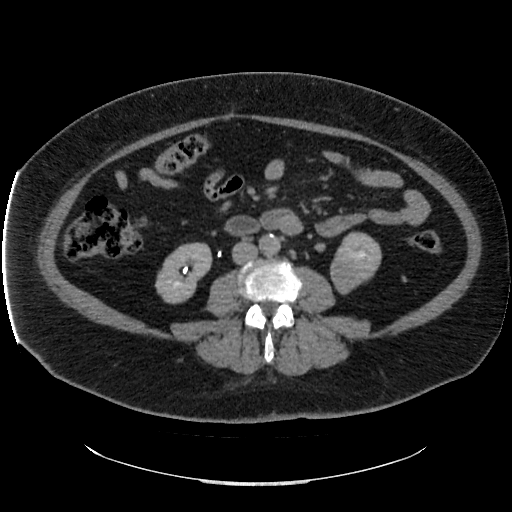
Picture 1: Axial slice of a delayed-phase CT, soft-tissue window (W 400, L 40), mean of 3 thin slices.
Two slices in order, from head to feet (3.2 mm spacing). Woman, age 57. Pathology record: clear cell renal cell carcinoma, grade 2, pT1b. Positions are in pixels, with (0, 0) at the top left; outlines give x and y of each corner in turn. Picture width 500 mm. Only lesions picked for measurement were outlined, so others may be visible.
Selected for measurement: The picture shows a tumor in the left kidney, 38 mm in long axis, about 45 HU; <outline>339 255 347 255 354 258 364 265 366 272 364 281 347 292 340 292 337 290 331 276 331 263 333 258</outline>.
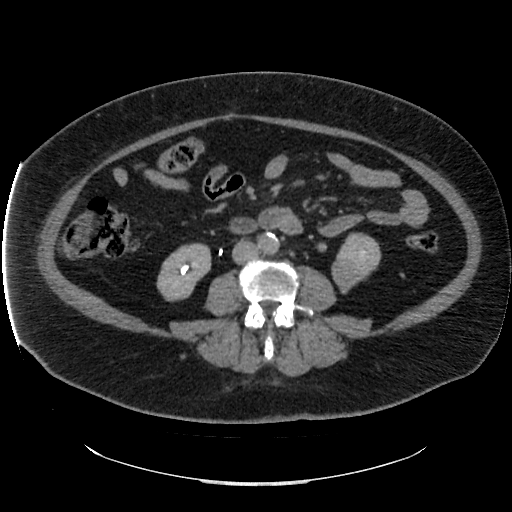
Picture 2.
Tumor in the left kidney: 34 mm in long axis, about 40 HU; <outline>341 258 350 259 357 263 362 268 362 275 360 279 350 287 346 292 340 290 332 273 332 265 334 261</outline>.